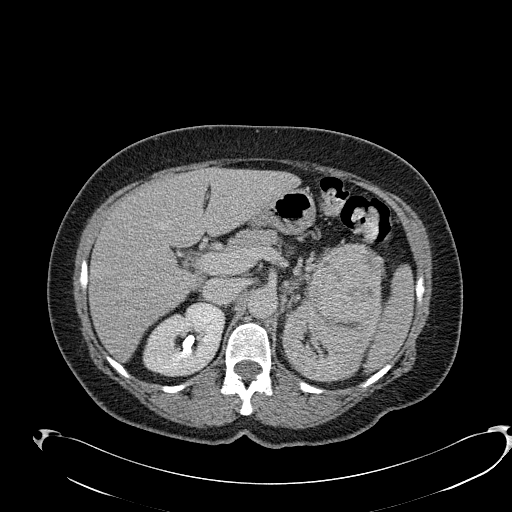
Picture 1: CT, axial slice, soft-tissue window.
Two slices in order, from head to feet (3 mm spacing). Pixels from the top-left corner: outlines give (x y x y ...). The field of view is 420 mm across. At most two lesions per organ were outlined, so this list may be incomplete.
Measured lesion:
- Mass in the left kidney: 8.5 × 6.4 cm; outline (348 244 369 247 381 256 383 262 378 326 373 337 363 342 329 341 317 335 312 326 309 298 311 276 325 250)
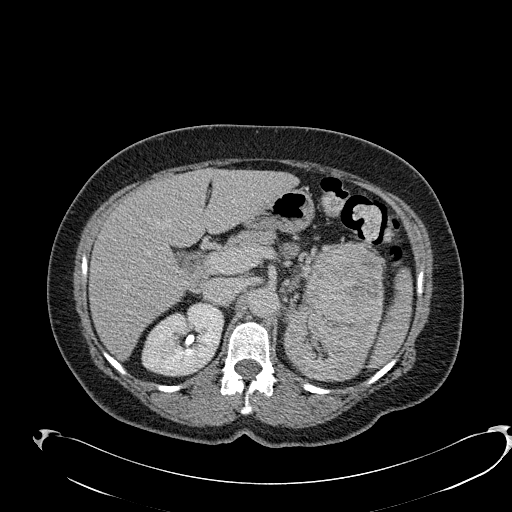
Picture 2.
- Mass in the left kidney: 9.1 × 6.8 cm; outline (357 244 380 261 382 308 372 342 367 347 346 348 329 344 316 337 309 327 306 287 316 255 326 245)
Pathology of the mass in the left kidney: clear cell RCC.